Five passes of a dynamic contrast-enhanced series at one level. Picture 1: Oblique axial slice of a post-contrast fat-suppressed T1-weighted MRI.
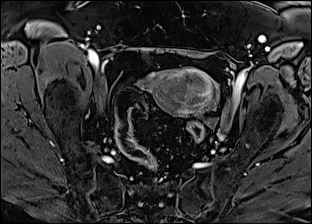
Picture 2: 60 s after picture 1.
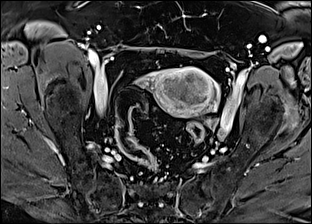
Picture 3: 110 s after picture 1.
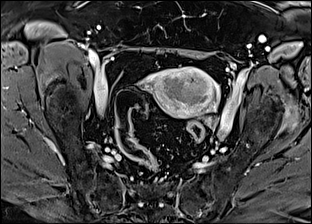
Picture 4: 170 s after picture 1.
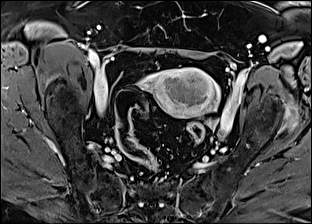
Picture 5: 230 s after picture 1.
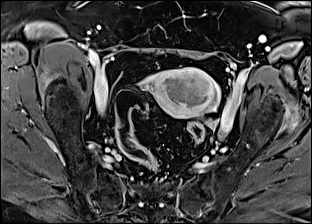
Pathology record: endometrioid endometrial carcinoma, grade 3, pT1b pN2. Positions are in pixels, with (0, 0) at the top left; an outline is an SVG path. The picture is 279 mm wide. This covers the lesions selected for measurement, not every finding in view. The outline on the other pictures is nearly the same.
- Tumor-bearing uterus: outline M195 67L214 79L217 87V102L202 114L185 118L172 116L153 96L154 80L161 71Z